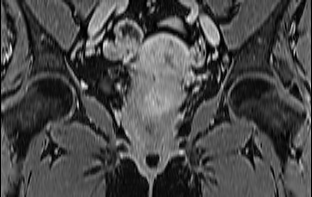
Coronal reformat of a post-contrast fat-suppressed T1-weighted MRI.
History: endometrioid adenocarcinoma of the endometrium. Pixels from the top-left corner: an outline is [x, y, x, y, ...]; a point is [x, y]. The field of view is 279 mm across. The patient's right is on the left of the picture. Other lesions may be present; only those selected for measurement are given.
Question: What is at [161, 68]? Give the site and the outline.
Answer: Uterus with the tumor inside it, 67 × 46 mm; outline [163, 31, 183, 41, 187, 50, 186, 63, 178, 84, 172, 85, 173, 102, 168, 104, 151, 104, 143, 97, 144, 92, 137, 84, 141, 76, 135, 70, 138, 65, 136, 47, 140, 46, 149, 36].